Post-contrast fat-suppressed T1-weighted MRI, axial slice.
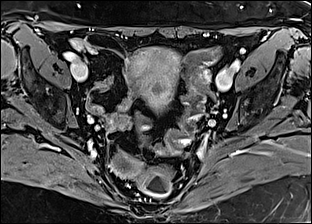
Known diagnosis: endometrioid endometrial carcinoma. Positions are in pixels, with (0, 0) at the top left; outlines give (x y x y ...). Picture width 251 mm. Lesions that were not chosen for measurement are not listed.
FINDINGS: Uterus: 53 × 41 mm; outline (163 47 175 51 179 56 171 100 163 109 150 107 133 81 132 58 141 48).